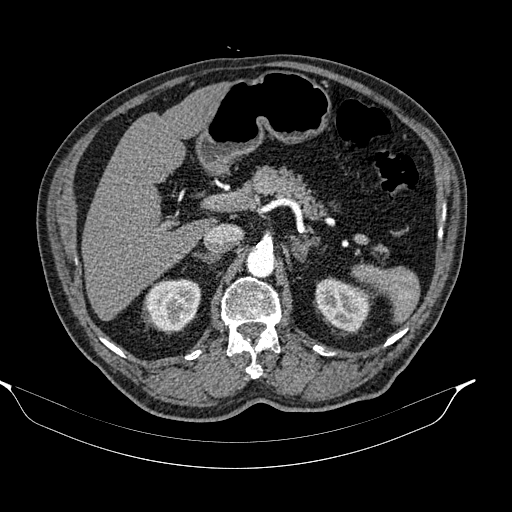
Picture 1: Contrast-enhanced CT (arterial phase), axial slice, soft-tissue window (W 400, L 40).
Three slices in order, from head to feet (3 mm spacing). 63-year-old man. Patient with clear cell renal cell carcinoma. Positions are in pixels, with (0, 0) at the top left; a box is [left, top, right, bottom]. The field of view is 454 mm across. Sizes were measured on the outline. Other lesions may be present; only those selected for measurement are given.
Lesion in the left adrenal gland: 2.1 cm in long axis, averaging 25 HU; box [290, 239, 307, 260].
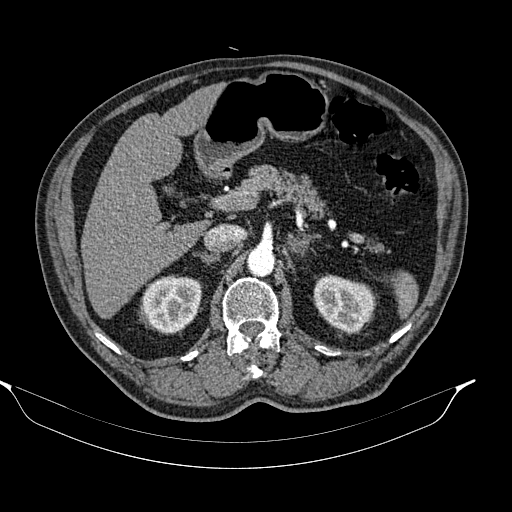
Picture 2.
Lesion in the left adrenal gland: 1.5 × 1.4 cm, about 25 HU; box [292, 237, 306, 253].
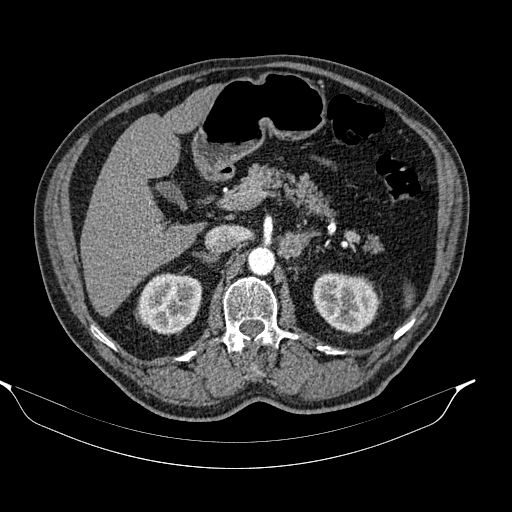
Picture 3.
The picture shows a retroperitoneal lymph node, 2.1 cm in short axis, averaging 60 HU; box [278, 234, 302, 256].